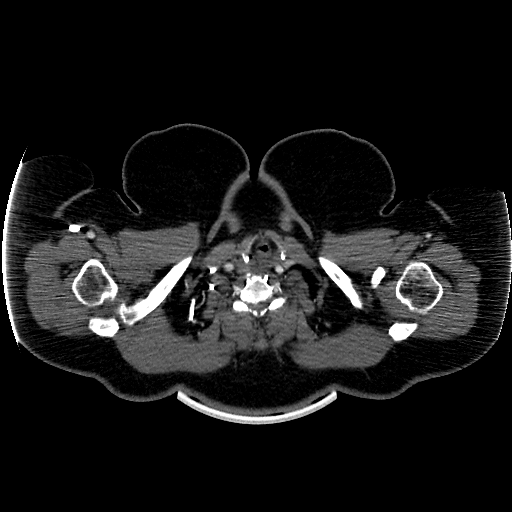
Picture 1: Axial slice of a contrast-enhanced CT (arterial phase), soft-tissue window (W 400, L 90), mean of 3 thin slices.
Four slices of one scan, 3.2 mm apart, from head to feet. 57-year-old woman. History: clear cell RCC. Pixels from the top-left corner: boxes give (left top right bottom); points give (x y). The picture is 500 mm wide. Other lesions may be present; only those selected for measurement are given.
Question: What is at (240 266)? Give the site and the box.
Answer: Outer part of the thyroid mass, 15 mm in long axis; box (235 259 248 273).
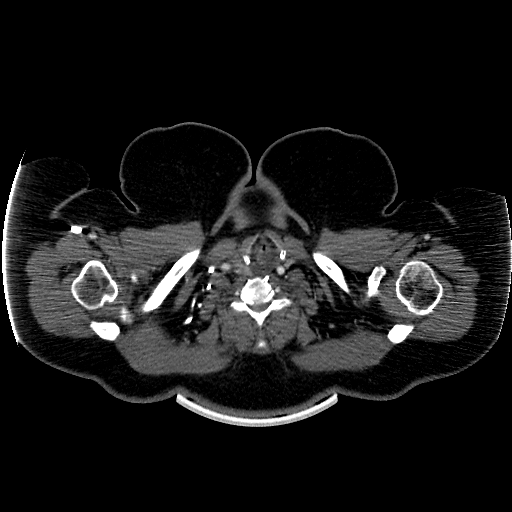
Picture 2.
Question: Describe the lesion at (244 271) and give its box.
Answer: Outer part of the thyroid mass, 21 × 12 mm; box (232 261 251 275).
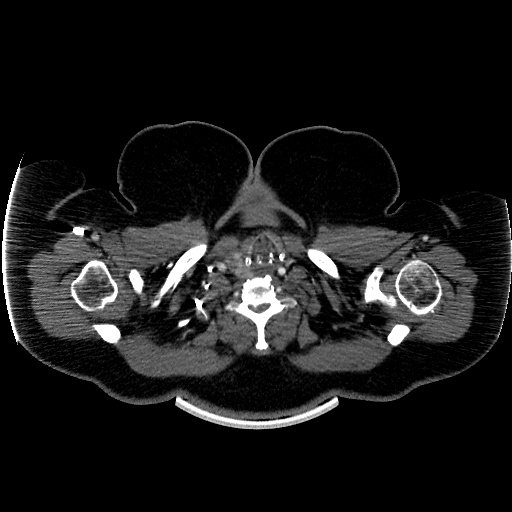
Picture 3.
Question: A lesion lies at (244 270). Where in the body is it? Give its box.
Answer: Outer part of the thyroid mass, 32 mm in long axis; box (225 250 252 277).
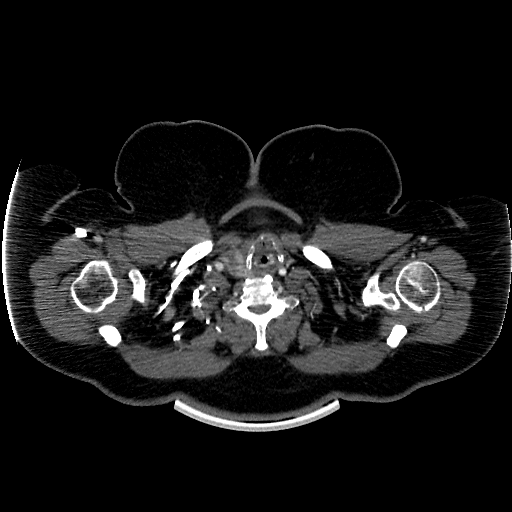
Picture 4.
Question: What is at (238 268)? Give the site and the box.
Answer: Thyroid mass, 33 × 26 mm, mean 70 HU; box (222 248 250 276).